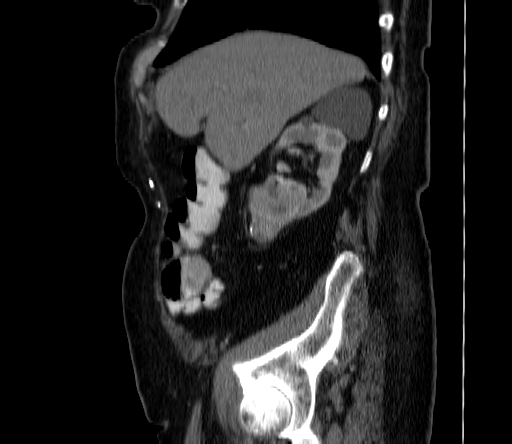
Contrast-enhanced CT, sagittal reformat, soft-tissue window (W 450, L 110).
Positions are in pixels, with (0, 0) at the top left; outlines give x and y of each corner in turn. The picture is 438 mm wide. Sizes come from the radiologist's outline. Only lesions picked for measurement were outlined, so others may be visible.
Measured lesion:
- Tumor in the right kidney: 64 × 45 mm; <outline>284 178 304 184 306 201 297 216 279 230 272 241 258 241 250 233 252 220 249 208 251 186 255 184 279 184</outline>
Pathology of the tumor in the right kidney: renal cell carcinoma of the clear cell type.